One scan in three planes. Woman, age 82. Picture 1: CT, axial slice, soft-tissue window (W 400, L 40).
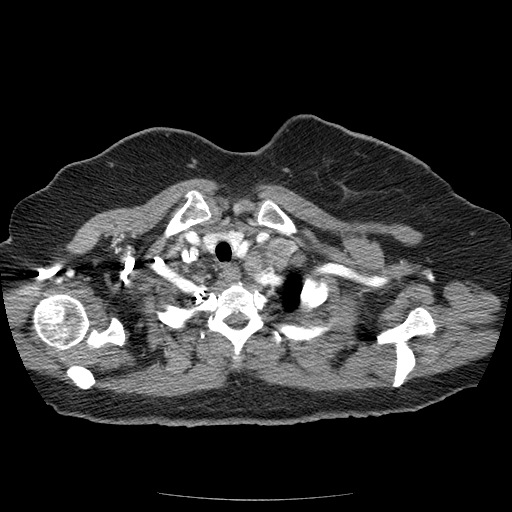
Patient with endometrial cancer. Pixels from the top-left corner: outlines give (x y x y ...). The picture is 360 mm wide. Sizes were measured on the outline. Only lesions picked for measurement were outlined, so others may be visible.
- Left cervical lymph node (no. 1): 19 × 14 mm, mean 75 HU; outline (259 249 265 257 265 266 261 271 251 274 246 267 246 258 251 250)
- Left cervical lymph node (no. 2): 24 × 19 mm, mean 80 HU; outline (276 239 287 239 295 243 297 248 283 269 277 271 268 254 268 245)
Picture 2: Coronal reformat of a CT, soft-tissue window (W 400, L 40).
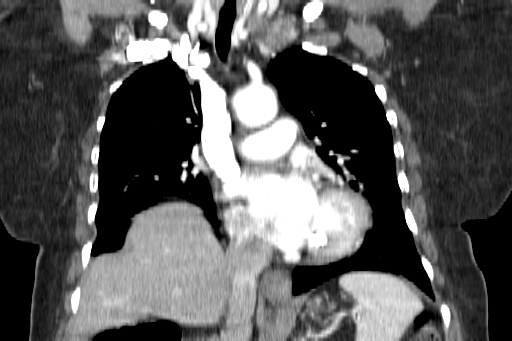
- Outer part of the left cervical lymph node (no. 1): 13 × 12 mm; outline (252 18 263 18 266 22 266 30 261 31 259 34 255 34 251 31 250 26 250 22)
- Left cervical lymph node (no. 2): 21 mm in short axis, mean 75 HU; outline (272 18 295 18 290 26 296 33 293 41 283 45 271 45 266 42 267 33 272 27)
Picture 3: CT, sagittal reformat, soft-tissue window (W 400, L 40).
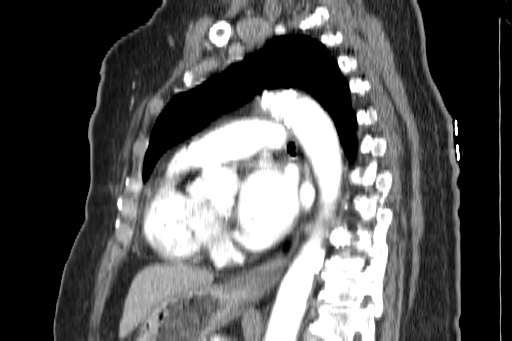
- Left cervical lymph node (no. 2): 26 × 20 mm, about 65 HU; outline (243 18 264 18 265 19 263 23 267 25 271 34 261 45 246 45 237 30 237 22)
Over the whole scan the left cervical lymph node (no. 2) measures 28 × 19 × 20 mm (long axis, short axis, height), about 5.1 mL.